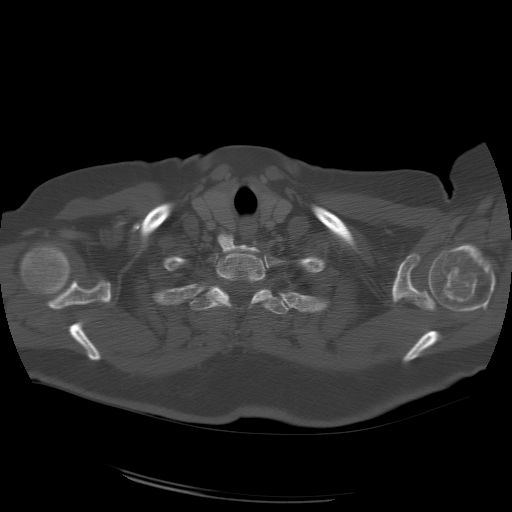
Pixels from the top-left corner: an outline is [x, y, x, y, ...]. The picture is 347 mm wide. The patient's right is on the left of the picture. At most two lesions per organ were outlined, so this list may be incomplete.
FINDINGS: The picture shows a lesion in the left humerus, 23 × 18 mm; outline [459, 269, 466, 270, 472, 281, 473, 294, 470, 300, 466, 301, 449, 298, 446, 291, 449, 275].
CT, axial slice, bone window (W 1800, L 400), mean of 3 thin slices.